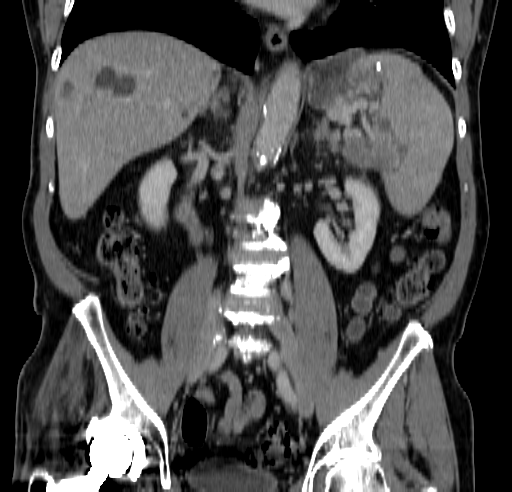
Contrast-enhanced CT (venous phase), coronal reformat, soft-tissue window.
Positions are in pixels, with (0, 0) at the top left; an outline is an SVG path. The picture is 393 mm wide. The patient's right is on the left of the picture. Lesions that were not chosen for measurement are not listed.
The picture shows a mass in the tail of the pancreas, 5.0 × 3.9 cm; outline M377 118H388L393 127V139L407 150L394 163H384L378 167H356L345 159L342 150L346 141L373 131Z.
Pathology of the mass in the tail of the pancreas: pancreatic ductal adenocarcinoma.